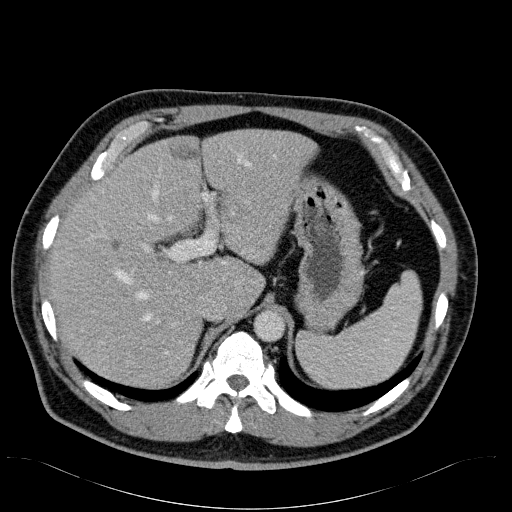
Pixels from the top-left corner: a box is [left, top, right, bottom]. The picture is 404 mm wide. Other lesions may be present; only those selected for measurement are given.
FINDINGS:
1. Lesion in the liver (no. 1): 1.1 × 1.1 cm, averaging 35 HU; box [109, 238, 121, 250].
2. Lesion in the liver (no. 2): 2.7 × 1.8 cm, averaging 55 HU; box [168, 140, 200, 161].
Axial slice of a contrast-enhanced CT, soft-tissue window (W 350, L 50).